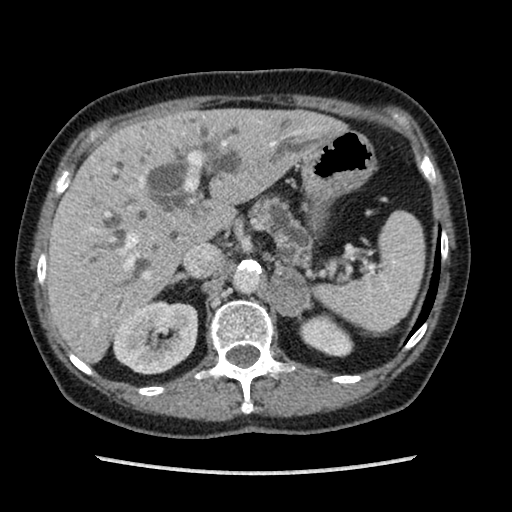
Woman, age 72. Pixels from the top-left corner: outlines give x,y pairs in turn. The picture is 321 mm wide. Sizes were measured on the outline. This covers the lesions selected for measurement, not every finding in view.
Measured lesion: Mass in the left adrenal gland: 3.0 × 2.5 cm, mean 60 HU; outline (288,269,298,273,302,277,308,290,307,304,303,310,297,314,290,315,280,313,271,305,268,288,271,276,278,270).
CT, axial slice, soft-tissue window (W 400, L 50).